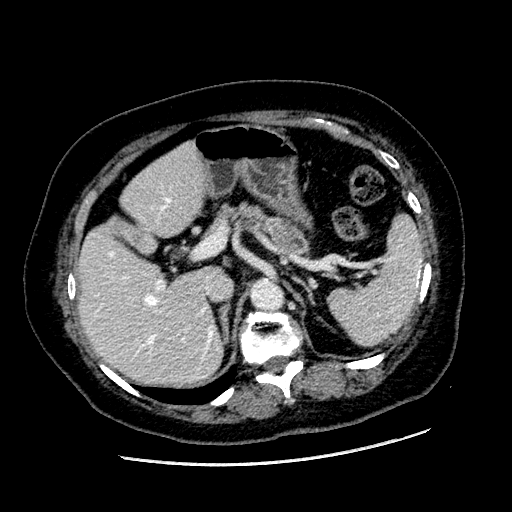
Picture 1: Venous-phase CT, axial slice, soft-tissue window (W 300, L 70).
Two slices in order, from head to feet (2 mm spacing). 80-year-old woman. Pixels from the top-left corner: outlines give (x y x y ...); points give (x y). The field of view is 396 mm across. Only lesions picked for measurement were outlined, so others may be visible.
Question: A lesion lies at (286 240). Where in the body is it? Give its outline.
Answer: Mass in the pancreas, 41 mm in long axis; outline (277 218 296 227 307 242 307 250 304 253 296 254 277 244 265 227 265 219).
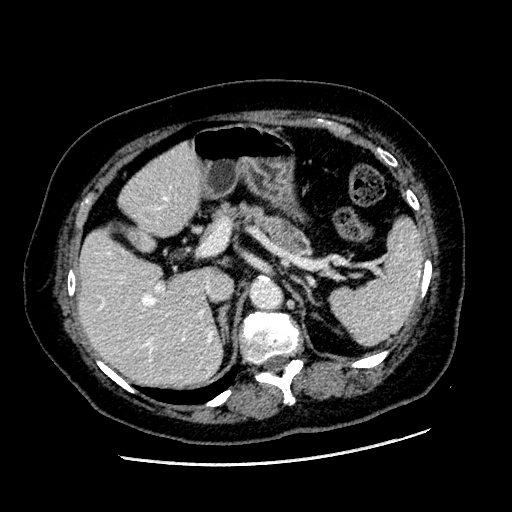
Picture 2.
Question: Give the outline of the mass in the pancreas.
Answer: Outline (276 217 294 225 302 231 309 243 307 252 303 254 295 254 279 246 265 230 262 223 262 219), 44 × 20 mm.